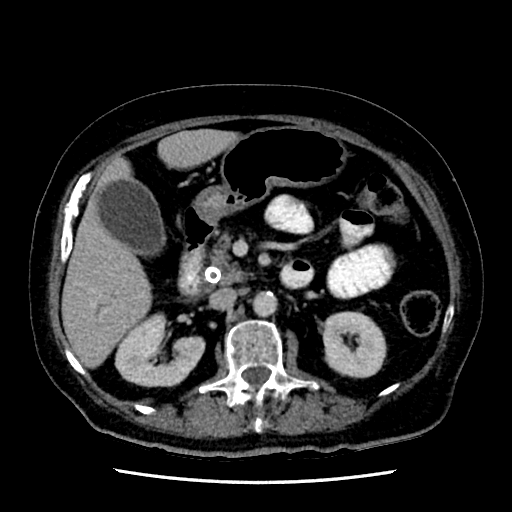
TECHNIQUE: Axial slice of a contrast-enhanced CT, soft-tissue window.
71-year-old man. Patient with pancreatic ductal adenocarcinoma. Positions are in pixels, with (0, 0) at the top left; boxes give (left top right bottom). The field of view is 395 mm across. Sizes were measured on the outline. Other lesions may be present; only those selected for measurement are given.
FINDINGS: The picture shows the outer part of the region outlined as the pancreatic duct, box (219 261 230 274).